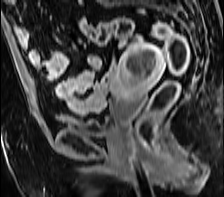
Post-contrast fat-suppressed T1-weighted MRI, sagittal reformat.
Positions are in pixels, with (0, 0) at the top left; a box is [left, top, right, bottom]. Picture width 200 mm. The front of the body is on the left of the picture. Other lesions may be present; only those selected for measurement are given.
The uterus with the tumor inside it is seen (60 × 40 mm); box [109, 43, 165, 100].
Pathology of the tumor in the uterus: endometrioid endometrial carcinoma.